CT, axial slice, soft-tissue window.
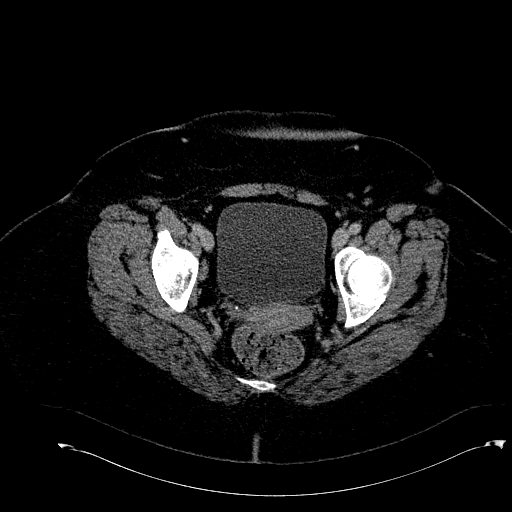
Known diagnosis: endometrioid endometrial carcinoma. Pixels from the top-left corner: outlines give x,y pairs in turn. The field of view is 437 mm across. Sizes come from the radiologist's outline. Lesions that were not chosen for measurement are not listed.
The outlined region in the uterus is seen (22 × 13 mm); outline (279,310,293,312,298,315,299,320,295,324,283,325,276,320,275,312).